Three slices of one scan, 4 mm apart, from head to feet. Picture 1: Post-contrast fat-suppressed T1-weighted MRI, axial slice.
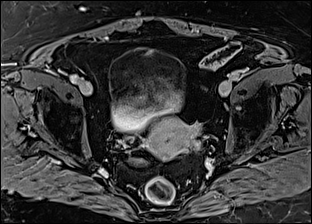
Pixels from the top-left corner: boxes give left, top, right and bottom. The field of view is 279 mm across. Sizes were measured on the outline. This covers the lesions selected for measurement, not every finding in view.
- Tumor-bearing uterus: 40 × 34 mm; <box>148 116 188 157</box>
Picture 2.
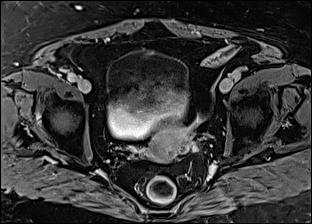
- Tumor-bearing uterus: 41 mm in long axis; <box>151 122 185 161</box>
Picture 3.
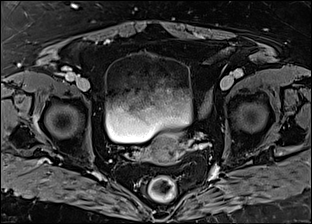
- Uterus: 31 mm in long axis; <box>151 132 178 164</box>
Pathology of the tumor in the uterus: endometrioid adenocarcinoma of the endometrium.